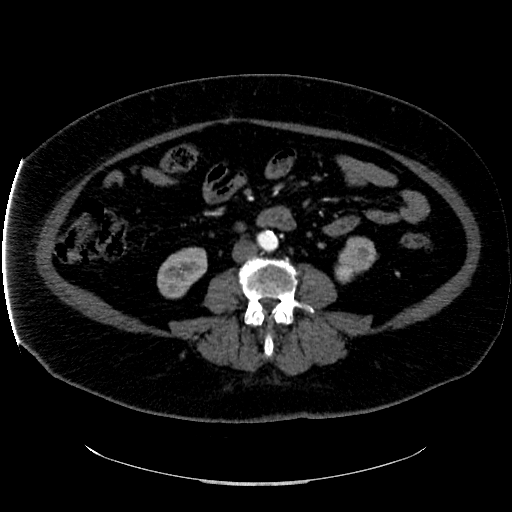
Picture 1: Arterial-phase CT, axial slice, soft-tissue window (W 400, L 90), mean of 3 thin slices.
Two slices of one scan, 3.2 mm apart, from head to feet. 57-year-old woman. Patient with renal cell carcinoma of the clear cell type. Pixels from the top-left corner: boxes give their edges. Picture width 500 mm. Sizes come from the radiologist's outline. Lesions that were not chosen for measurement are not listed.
Measured lesion: The picture shows the edge of the mass in the left kidney, 21 × 19 mm; box (left=335, top=264, right=354, bottom=282).
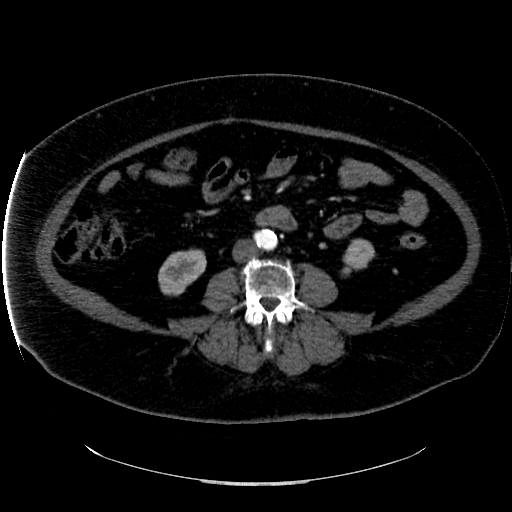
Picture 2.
Edge of the mass in the left kidney: 12 × 11 mm; box (left=340, top=266, right=351, bottom=276).